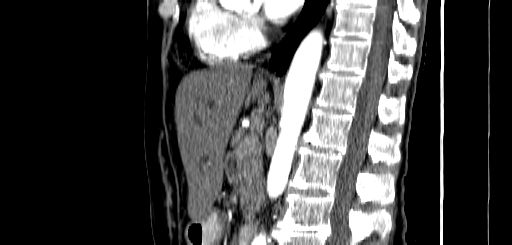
TECHNIQUE: Sagittal reformat of a contrast-enhanced CT (arterial phase), soft-tissue window (W 300, L 70).
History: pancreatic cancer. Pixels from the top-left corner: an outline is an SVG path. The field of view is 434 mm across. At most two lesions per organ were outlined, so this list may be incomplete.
FINDINGS: A pancreatic mass is seen (53 mm in long axis); outline M257 159L264 168V196L261 208L252 220H245L242 210L244 201L238 199L241 196V181L235 178L238 174L231 172L244 170L250 164V160Z.